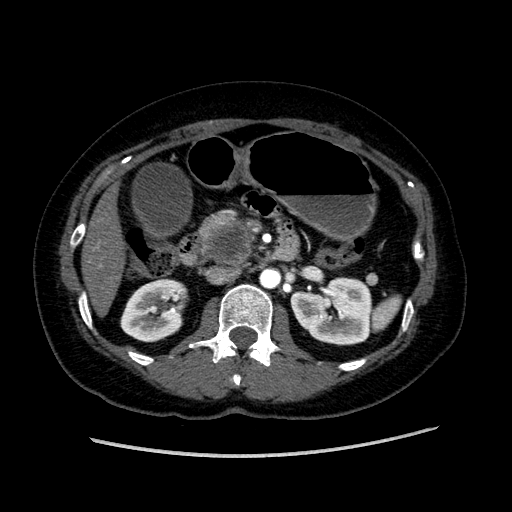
Contrast-enhanced CT, axial slice, soft-tissue window (W 450, L 110).
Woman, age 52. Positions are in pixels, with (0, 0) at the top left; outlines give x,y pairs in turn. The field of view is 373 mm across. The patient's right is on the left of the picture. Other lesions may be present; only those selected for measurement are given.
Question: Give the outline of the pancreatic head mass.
Answer: Outline (224,226,239,227,245,232,247,248,243,255,235,259,222,260,211,254,209,247,210,238,212,234), 3.0 cm in long axis, mean 35 HU.
The pancreatic head mass proved to be ductal adenocarcinoma of the pancreas.